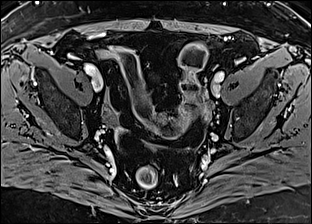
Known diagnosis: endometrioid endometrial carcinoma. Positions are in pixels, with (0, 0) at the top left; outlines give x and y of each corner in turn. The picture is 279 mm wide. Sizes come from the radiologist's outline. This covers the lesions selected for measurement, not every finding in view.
The picture shows the edge of the uterus, 23 × 10 mm; <outline>139 81 142 81 144 83 145 89 149 95 150 101 149 104 145 105 142 104 137 98 135 87 137 82</outline>.
Fat-suppressed T1-weighted MRI, axial slice.